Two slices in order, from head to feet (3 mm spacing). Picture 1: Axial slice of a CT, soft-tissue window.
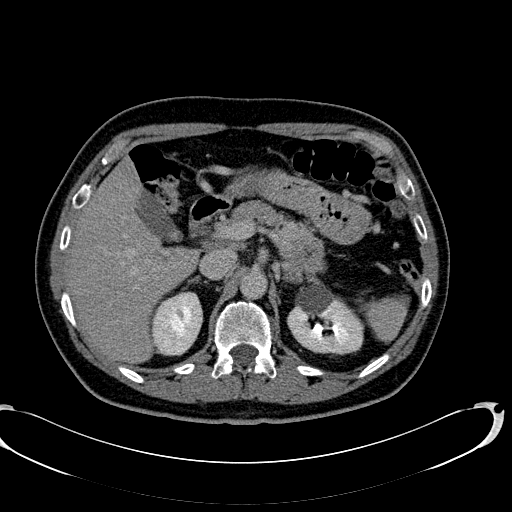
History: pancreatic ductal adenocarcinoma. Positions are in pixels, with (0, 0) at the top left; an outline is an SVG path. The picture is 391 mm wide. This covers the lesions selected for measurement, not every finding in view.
Pancreatic mass: 3.1 × 2.7 cm; outline M302 235L312 236L320 242L322 267L317 272H299L293 270L290 267L288 257L290 246L295 239Z.
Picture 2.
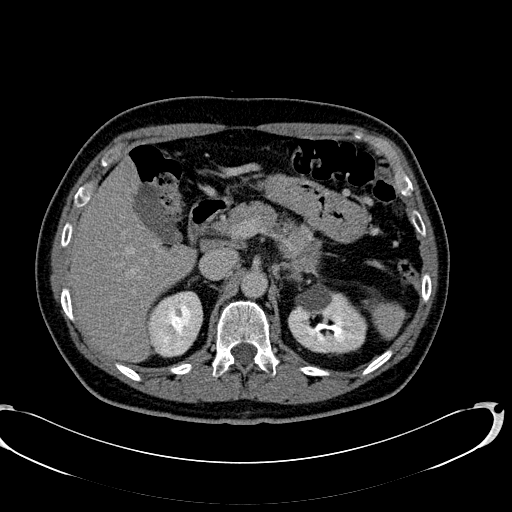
The picture shows a pancreatic mass, 2.9 × 1.9 cm; outline M307 237H314L319 240L320 244L316 268L312 272H302L295 266L293 257L297 248Z.